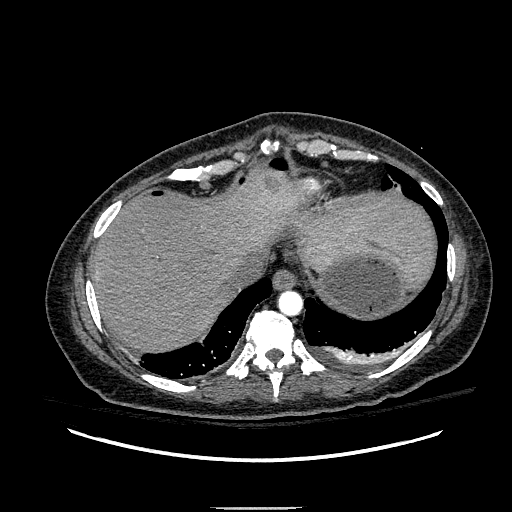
Picture 1: Contrast-enhanced CT, axial slice, soft-tissue window (W 350, L 50).
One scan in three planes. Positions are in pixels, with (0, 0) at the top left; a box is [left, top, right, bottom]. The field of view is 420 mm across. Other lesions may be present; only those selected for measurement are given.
Selected for measurement:
- Hepatic lesion: 1.9 × 1.5 cm; box [262, 174, 282, 194]
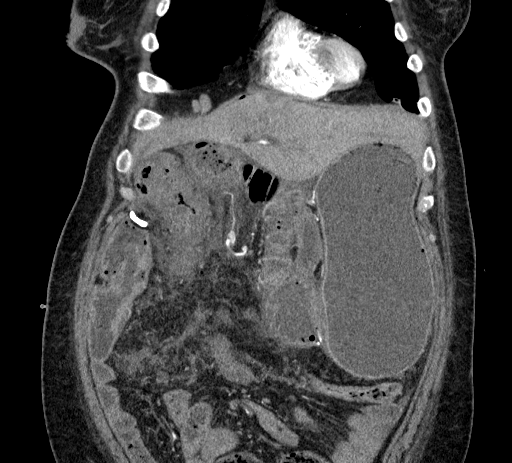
Picture 2: Contrast-enhanced CT, coronal reformat, soft-tissue window.
- Hepatic lesion: 1.6 × 0.8 cm; box [262, 94, 281, 103]
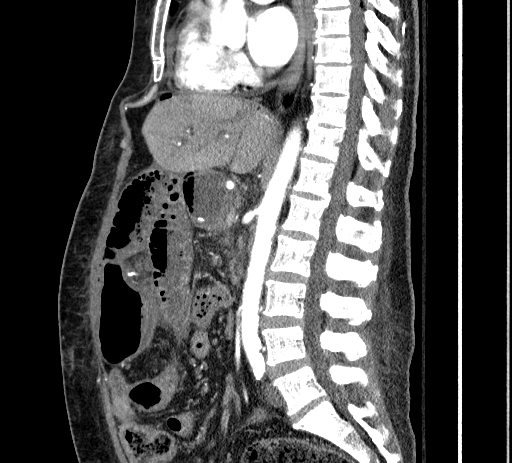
Picture 3: Sagittal reformat of a contrast-enhanced CT, soft-tissue window (W 350, L 50).
- Hepatic lesion: 1.7 cm in long axis; box [174, 94, 194, 103]
Over the whole scan the hepatic lesion measures 1.9 × 1.5 × 0.8 cm (long axis, short axis, height), about 1.3 mL.